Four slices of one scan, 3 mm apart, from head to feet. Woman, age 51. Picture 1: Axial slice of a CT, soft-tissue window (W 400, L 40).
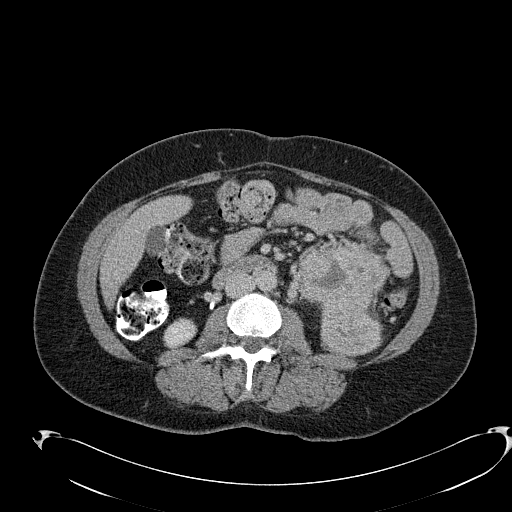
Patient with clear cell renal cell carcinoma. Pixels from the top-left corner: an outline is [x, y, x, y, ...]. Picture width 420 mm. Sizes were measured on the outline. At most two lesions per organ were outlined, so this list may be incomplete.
[{"finding": "tumor in the left kidney", "details": "9.5 × 6.6 cm", "outline": "[359, 245, 376, 254, 386, 265, 388, 276, 374, 292, 366, 310, 381, 326, 380, 342, 375, 347, 366, 350, 346, 317, 325, 304, 301, 295, 300, 264, 306, 255, 322, 249]"}]
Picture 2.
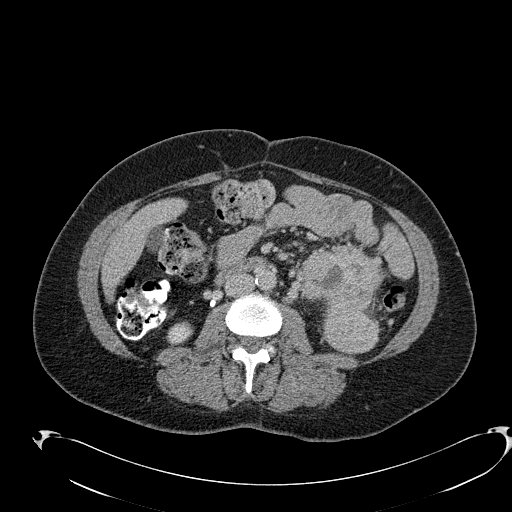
[{"finding": "edge of the tumor in the left kidney", "details": "6.7 cm in long axis", "outline": "[319, 251, 361, 251, 374, 259, 382, 272, 382, 278, 374, 291, 370, 302, 362, 309, 341, 306, 322, 297, 309, 298, 304, 294, 303, 264, 311, 254]"}]
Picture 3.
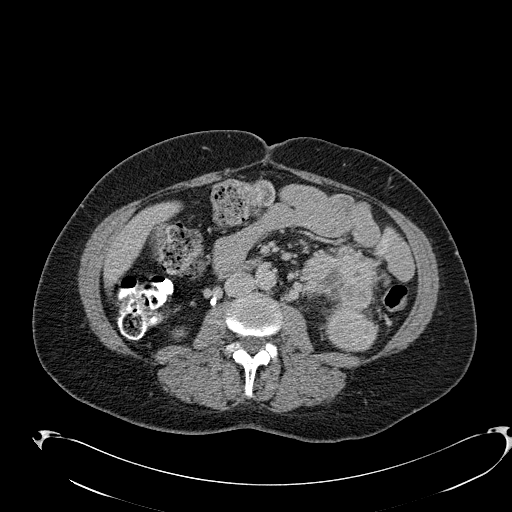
[{"finding": "edge of the tumor in the left kidney", "details": "6.3 × 4.8 cm", "outline": "[356, 253, 371, 259, 377, 269, 377, 279, 370, 299, 362, 308, 348, 306, 329, 293, 313, 295, 304, 290, 302, 273, 305, 262, 322, 254, 335, 256]"}]
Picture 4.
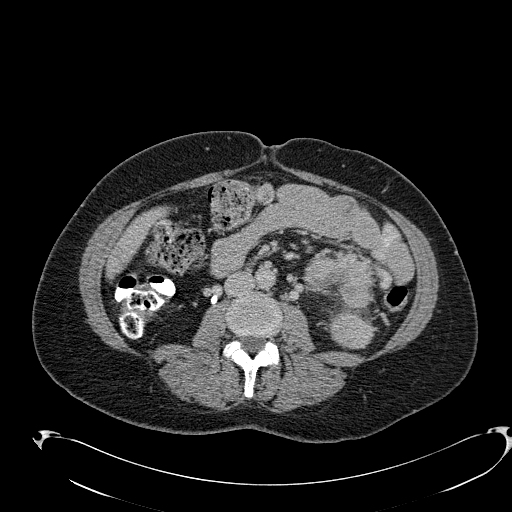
[{"finding": "edge of the tumor in the left kidney", "details": "5.8 × 4.0 cm", "outline": "[346, 254, 357, 254, 368, 258, 372, 267, 372, 283, 368, 302, 362, 307, 355, 307, 343, 300, 334, 286, 309, 286, 305, 278, 308, 264, 317, 258, 336, 259]"}]